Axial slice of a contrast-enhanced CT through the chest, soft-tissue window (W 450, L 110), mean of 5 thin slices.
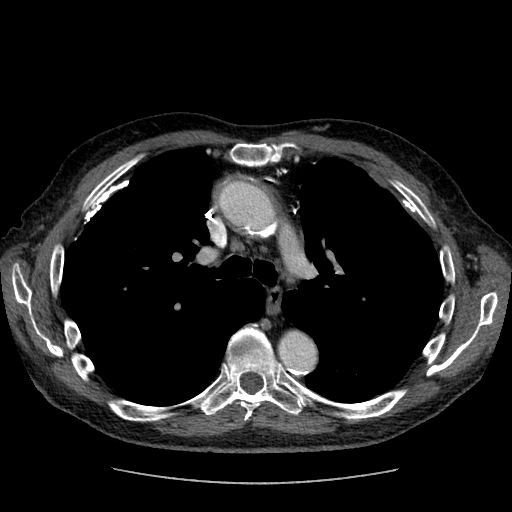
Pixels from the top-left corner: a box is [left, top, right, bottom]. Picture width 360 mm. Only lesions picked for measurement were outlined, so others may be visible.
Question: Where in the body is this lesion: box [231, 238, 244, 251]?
Answer: Mediastinal lymph node, 0.7 cm in short axis, mean 65 HU.